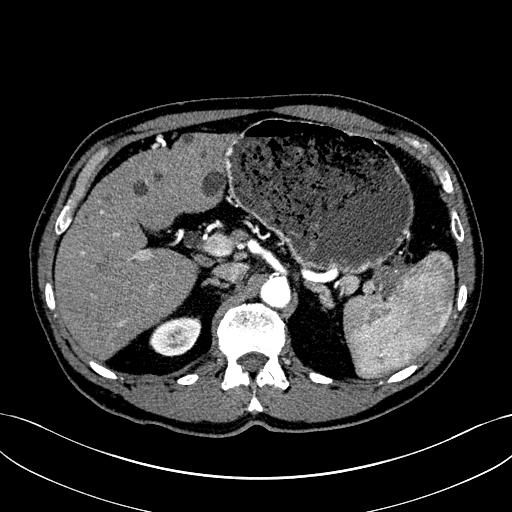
Picture 1: Axial slice of a contrast-enhanced CT (arterial phase), soft-tissue window.
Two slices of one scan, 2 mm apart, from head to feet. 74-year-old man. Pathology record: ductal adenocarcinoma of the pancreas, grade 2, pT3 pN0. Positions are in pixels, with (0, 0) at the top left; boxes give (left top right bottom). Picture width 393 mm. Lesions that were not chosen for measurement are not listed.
Selected for measurement: The picture shows a mass in the tail of the pancreas, 32 mm in long axis; box (370 259 407 296).
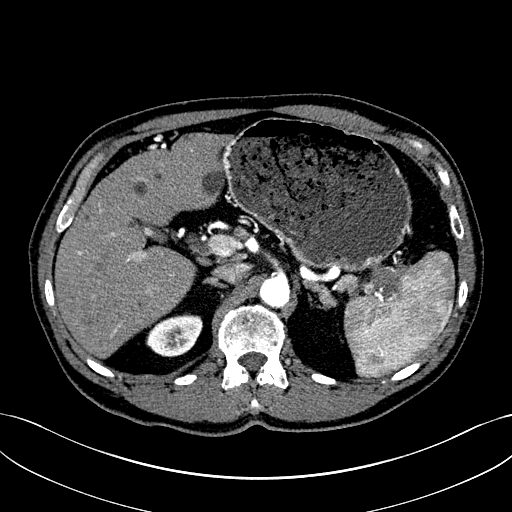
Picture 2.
Mass in the tail of the pancreas: 34 mm in long axis; box (368 262 406 302).